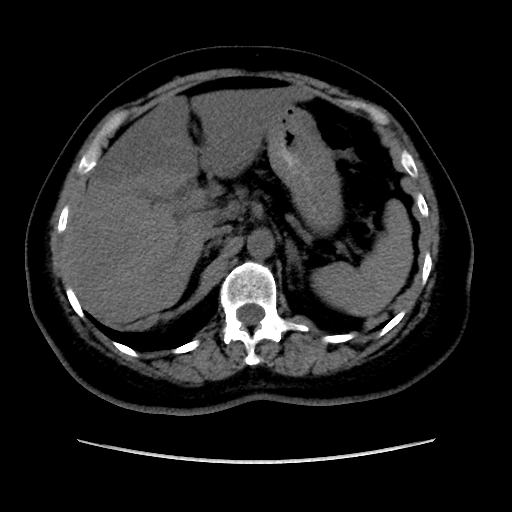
Picture 1: Axial slice of a CT, soft-tissue window.
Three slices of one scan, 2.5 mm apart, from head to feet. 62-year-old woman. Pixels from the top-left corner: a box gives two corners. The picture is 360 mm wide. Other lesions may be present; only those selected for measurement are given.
- Retroperitoneal lymph node: 1.0 cm in short axis; box x1=226 y1=201 x2=240 y2=220
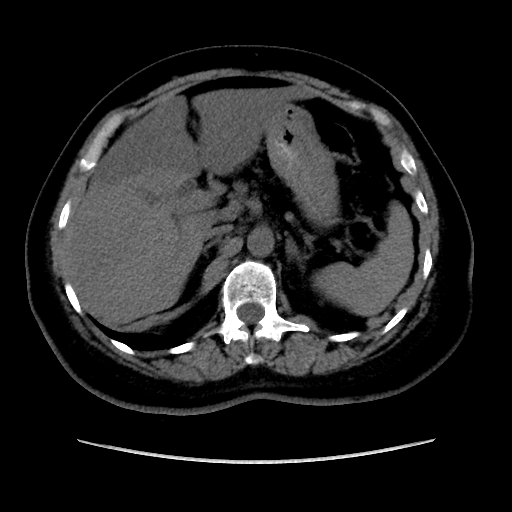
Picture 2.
- Retroperitoneal lymph node: 1.6 × 1.3 cm; box x1=221 y1=201 x2=241 y2=220
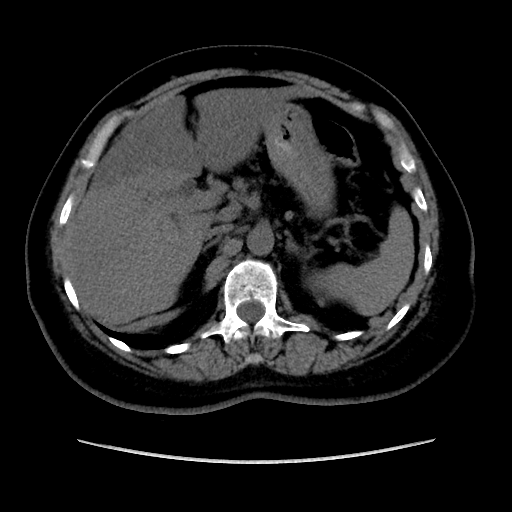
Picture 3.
- Retroperitoneal lymph node: 1.2 cm in short axis; box x1=216 y1=202 x2=242 y2=221